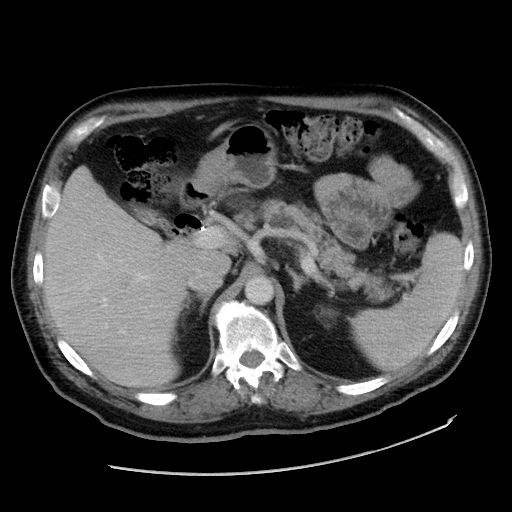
Picture 1: Axial slice of a contrast-enhanced CT, soft-tissue window.
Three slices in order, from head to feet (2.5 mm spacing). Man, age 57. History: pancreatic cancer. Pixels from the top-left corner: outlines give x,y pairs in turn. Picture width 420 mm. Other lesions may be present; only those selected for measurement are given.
- Tumor in the pancreas: 25 × 11 mm; outline (240,195,251,195,254,198,254,202,252,205,240,208,230,208,227,207,225,204,226,200)
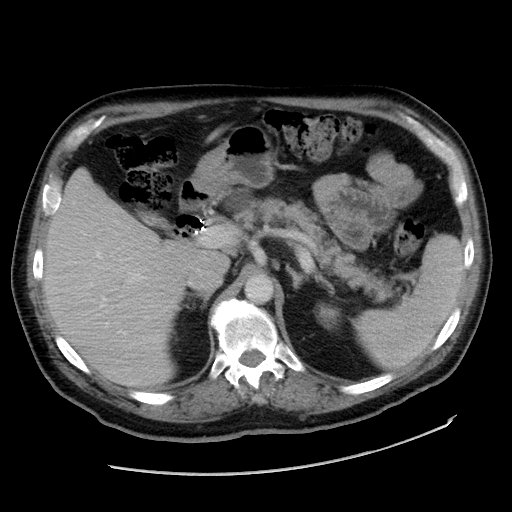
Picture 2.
- Tumor in the pancreas: 25 × 15 mm; outline (241,188,250,189,251,197,245,207,234,210,226,209,225,199,230,194)
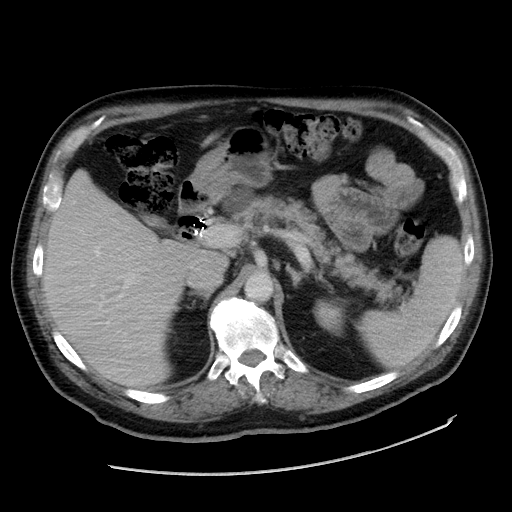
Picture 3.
- Tumor in the pancreas: 29 mm in long axis; outline (248,188,253,191,253,198,245,207,229,211,223,210,222,206,224,200,236,189)